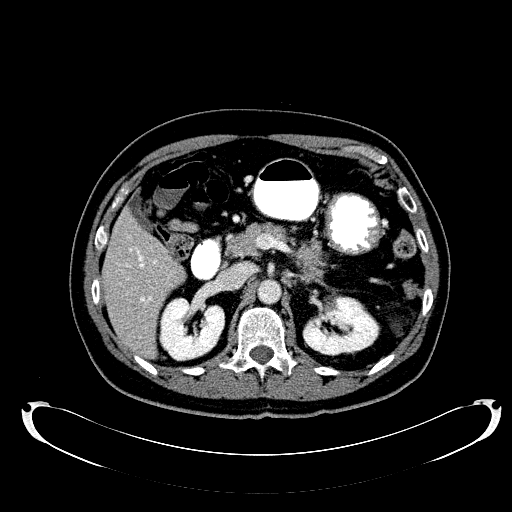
Picture 1: Axial slice of a CT, soft-tissue window (W 300, L 70).
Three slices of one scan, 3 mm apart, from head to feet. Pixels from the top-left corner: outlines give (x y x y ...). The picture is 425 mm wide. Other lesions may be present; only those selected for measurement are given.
FINDINGS: The picture shows a mass in the pancreas, 31 mm in long axis, averaging 85 HU; outline (313 244 317 247 320 255 318 268 321 271 321 275 320 278 310 278 296 255 299 247).
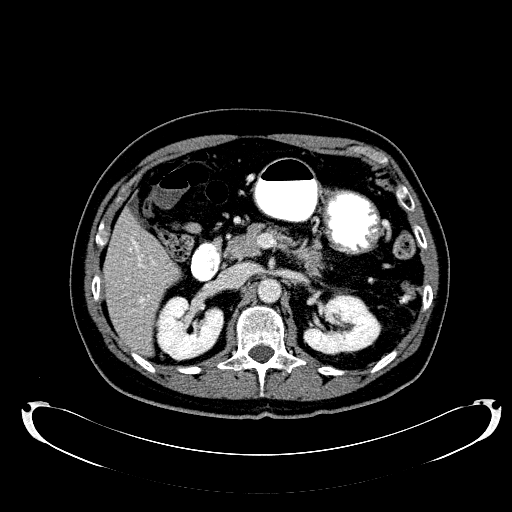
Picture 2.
FINDINGS: Edge of the mass in the pancreas: 28 × 18 mm; outline (303 246 310 247 322 253 322 258 318 264 320 271 318 275 311 276 307 274 304 267 304 261 298 256 297 253 299 247).
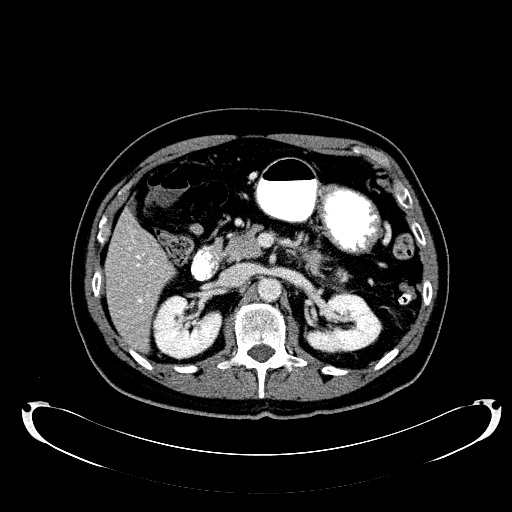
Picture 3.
FINDINGS: The picture shows the edge of the mass in the pancreas, 21 mm in long axis; outline (311 251 317 251 320 256 320 259 316 265 317 273 314 275 310 272 303 256 305 252).
IMPRESSION: Tissue diagnosis of the mass in the pancreas: pancreatic ductal adenocarcinoma.